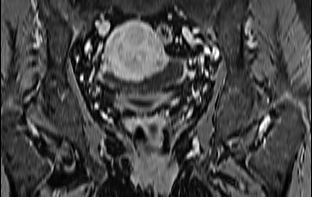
TECHNIQUE: Post-contrast fat-suppressed T1-weighted MRI, coronal reformat.
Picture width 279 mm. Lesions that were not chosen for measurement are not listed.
FINDINGS: The picture shows the tumor-bearing uterus, 59 × 56 mm.
IMPRESSION: Tissue diagnosis of the tumor in the uterus: endometrial carcinoma, endometrioid type.